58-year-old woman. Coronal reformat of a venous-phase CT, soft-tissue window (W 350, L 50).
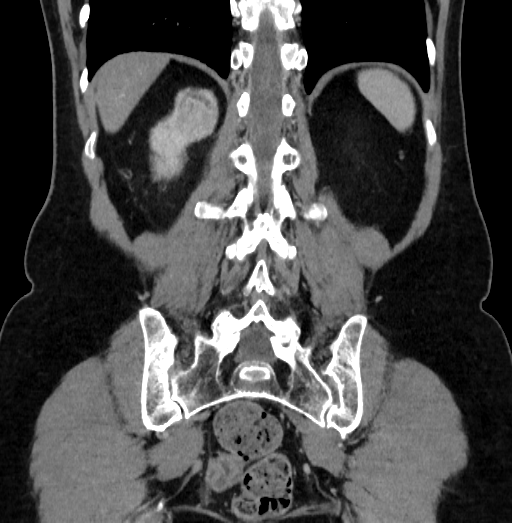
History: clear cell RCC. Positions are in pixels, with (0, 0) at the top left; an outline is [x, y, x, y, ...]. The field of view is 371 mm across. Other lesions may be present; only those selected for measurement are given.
- Right renal mass: 3.9 × 3.4 cm, mean 80 HU; outline [186, 88, 201, 88, 212, 91, 217, 107, 217, 118, 208, 135, 195, 140, 183, 136, 173, 118, 177, 93]